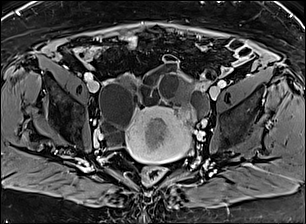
Picture 1: Axial slice of a post-contrast fat-suppressed T1-weighted MRI.
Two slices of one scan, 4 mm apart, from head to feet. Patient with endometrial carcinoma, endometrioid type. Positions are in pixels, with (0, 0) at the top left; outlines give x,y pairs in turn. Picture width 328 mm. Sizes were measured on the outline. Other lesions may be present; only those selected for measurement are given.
FINDINGS:
1. The picture shows a right ovarian lesion, 8.5 × 4.1 cm; outline (128,72,136,82,135,110,124,134,122,147,111,149,99,122,99,92,103,82).
2. Endometrial mass: 5.0 × 4.2 cm; outline (154,114,159,114,168,118,180,132,180,143,156,157,144,157,138,153,137,148,140,132,148,117).
3. Lesion in the left ovary: 8.1 × 5.2 cm; outline (164,63,177,63,178,70,207,95,209,112,204,118,195,120,189,110,167,105,162,100,152,106,143,105,139,100,139,91,144,75).
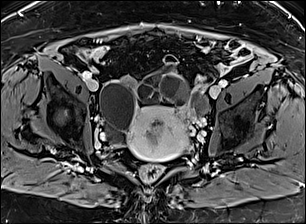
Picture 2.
FINDINGS:
1. The picture shows a right ovarian lesion, 8.0 × 4.2 cm; outline (127,75,135,81,132,94,137,105,136,114,129,124,126,144,112,147,104,134,99,104,100,92,107,81).
2. An endometrial mass is seen (5.1 × 4.0 cm); outline (154,112,164,113,176,119,178,123,178,137,158,154,150,157,146,156,140,148,140,130,150,114).
3. The picture shows a lesion in the left ovary (part 1 of 2), 5.7 × 4.2 cm; outline (174,67,187,82,188,95,183,104,180,105,164,100,156,103,143,103,136,94,138,82,147,75,161,68).
4. A lesion in the left ovary (part 2 of 2) is seen (2.8 × 1.8 cm); outline (195,91,205,95,208,99,210,108,208,112,205,114,199,114,195,109,192,103,192,94).